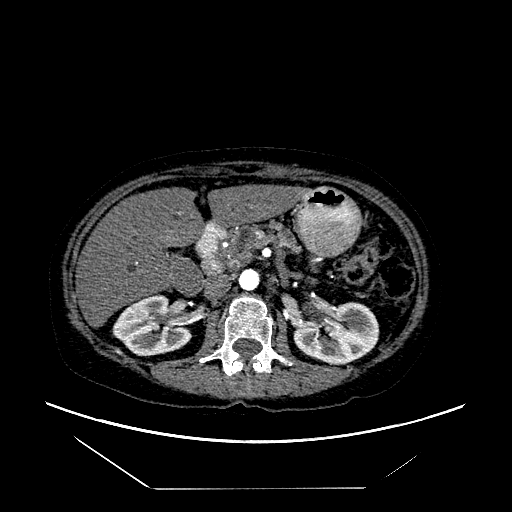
Picture 1: Contrast-enhanced CT (arterial phase), axial slice, soft-tissue window (W 300, L 70).
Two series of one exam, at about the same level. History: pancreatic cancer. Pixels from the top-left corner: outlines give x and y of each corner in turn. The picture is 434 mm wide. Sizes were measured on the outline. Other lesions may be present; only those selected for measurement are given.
Selected for measurement: The picture shows a tumor in the pancreas, 3.2 cm in long axis, mean 55 HU; <outline>238 230 241 232 243 236 244 243 249 246 250 249 250 261 249 264 245 266 235 267 227 263 223 257 223 253 224 249 229 248 234 233</outline>.
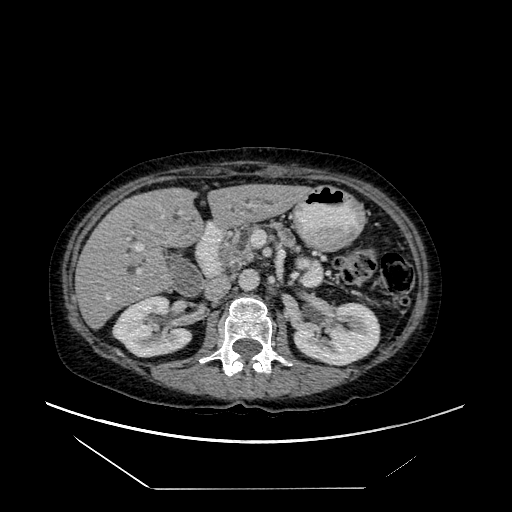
Picture 2: Contrast-enhanced CT (venous phase), axial slice, soft-tissue window (W 360, L 60).
Tumor in the pancreas: 3.0 cm in long axis, about 75 HU; <outline>235 232 238 233 238 237 235 242 236 249 241 249 243 245 247 245 251 248 253 254 253 259 252 261 239 267 234 267 228 265 225 262 223 255 229 240</outline>.
The tumor in the pancreas measures 55 HU on picture 1 (arterial phase) and 75 HU on picture 2 (venous phase).